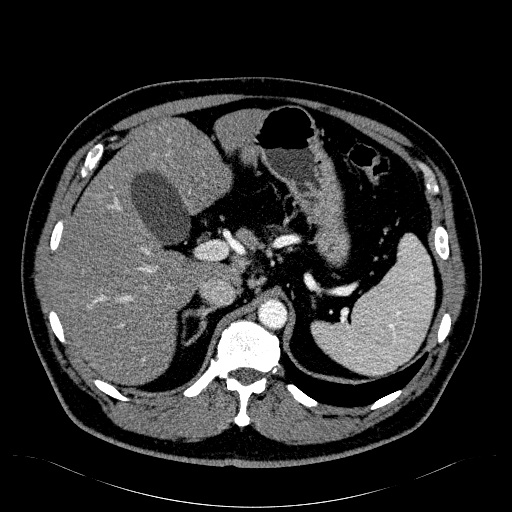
Picture 1: Contrast-enhanced CT, axial slice, soft-tissue window (W 300, L 70).
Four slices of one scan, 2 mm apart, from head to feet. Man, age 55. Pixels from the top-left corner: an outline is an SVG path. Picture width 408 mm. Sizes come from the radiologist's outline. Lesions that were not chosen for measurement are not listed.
Measured lesion:
- Lymph node: 22 × 12 mm, averaging 70 HU; outline M241 229H250L259 243L258 250H254L247 247L237 239V231Z
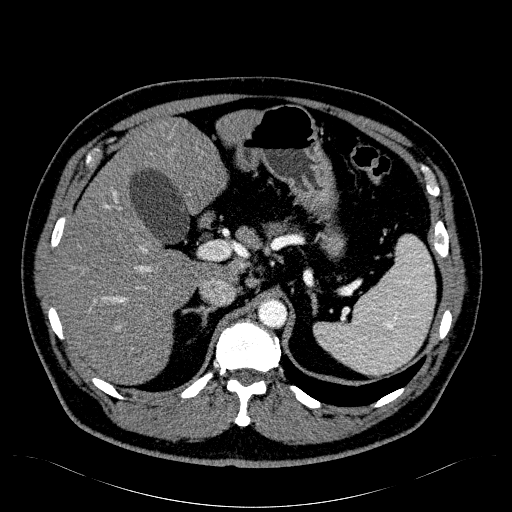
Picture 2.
| Finding | Details | Position |
|---|---|---|
| Lymph node | 13 mm in short axis, about 70 HU | outline M240 228L252 229L259 241V247L252 248L243 244L237 237V230Z |
| Outer part of the tumor in the body of the pancreas | 27 × 14 mm | outline M288 222L294 223L296 229L282 231L268 238L264 232L263 223Z |
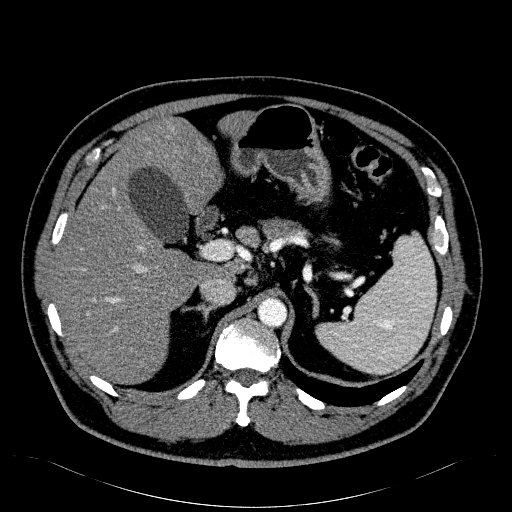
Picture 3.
| Finding | Details | Position |
|---|---|---|
| Lymph node | 14 mm in short axis, averaging 80 HU | outline M238 228H252L259 239V247H250L244 245L237 235Z |
| Tumor in the body of the pancreas | 34 mm in long axis, averaging 50 HU | outline M265 220H290L297 222L301 229L298 232L283 233L271 239H266L262 235L260 230V223Z |
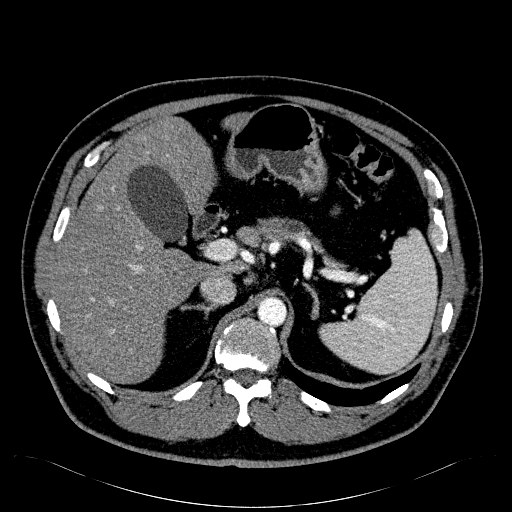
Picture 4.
| Finding | Details | Position |
|---|---|---|
| Lymph node | 22 × 15 mm, averaging 80 HU | outline M241 226L253 227L259 237V246H249L244 244L237 234V230Z |
| Tumor in the body of the pancreas | 40 × 19 mm, about 45 HU | outline M268 218H294L303 222L305 231L300 235H284L273 241H268L258 234L257 221Z |
Pathology of the tumor in the body of the pancreas: pancreatic ductal adenocarcinoma.